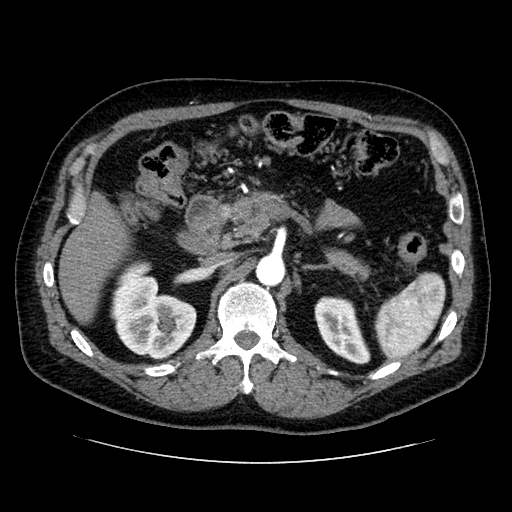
Picture 1: Contrast-enhanced CT (arterial phase), axial slice, soft-tissue window.
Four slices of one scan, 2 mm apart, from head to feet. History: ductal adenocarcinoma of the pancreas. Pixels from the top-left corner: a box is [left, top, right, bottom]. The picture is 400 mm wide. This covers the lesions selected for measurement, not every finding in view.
Selected for measurement:
- Edge of the pancreatic head mass: 1.2 × 1.1 cm; box [250, 194, 263, 207]
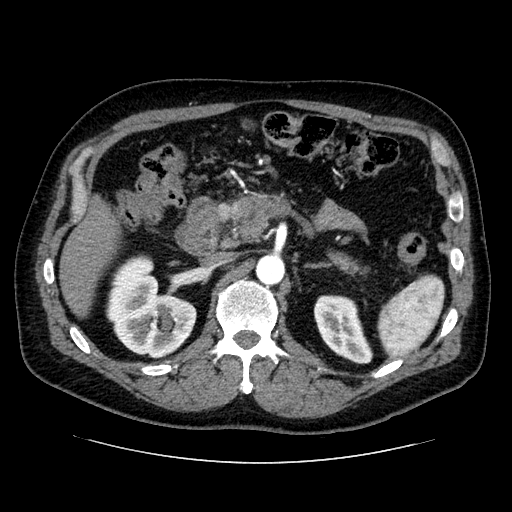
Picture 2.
- Outer part of the pancreatic head mass: 1.6 × 1.3 cm; box [249, 196, 267, 212]
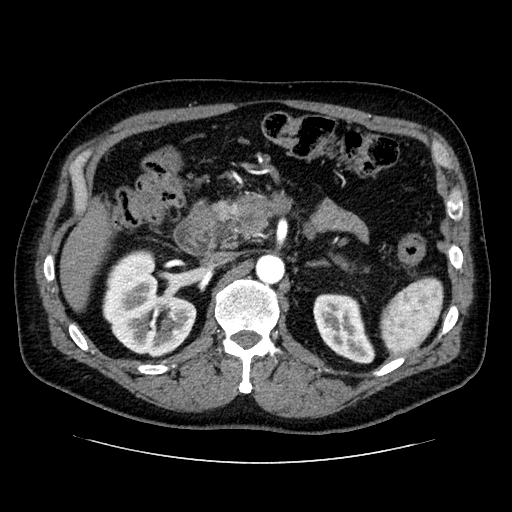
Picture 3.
- Outer part of the pancreatic head mass: 1.8 × 1.5 cm; box [248, 196, 266, 217]
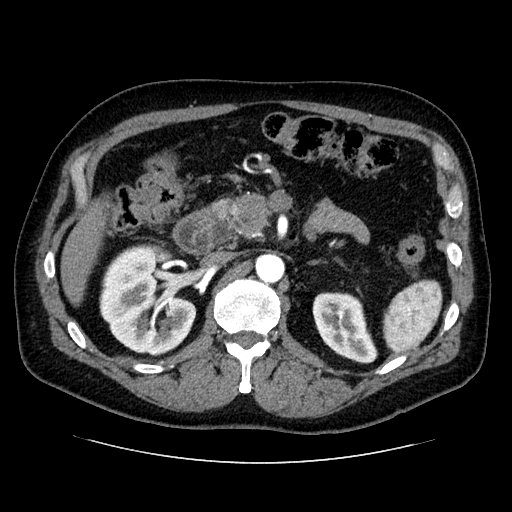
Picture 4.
- Pancreatic head mass: 2.9 × 2.4 cm; box [238, 195, 267, 229]